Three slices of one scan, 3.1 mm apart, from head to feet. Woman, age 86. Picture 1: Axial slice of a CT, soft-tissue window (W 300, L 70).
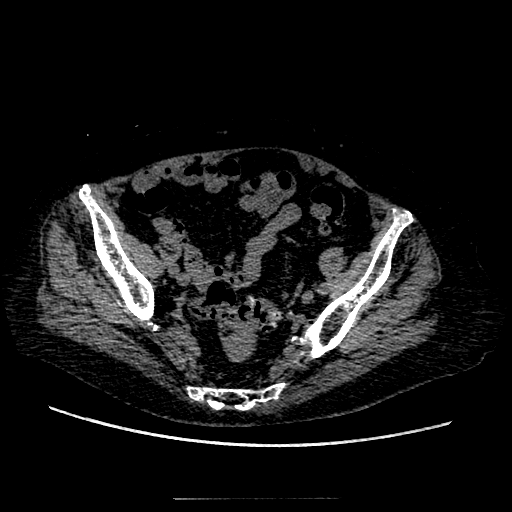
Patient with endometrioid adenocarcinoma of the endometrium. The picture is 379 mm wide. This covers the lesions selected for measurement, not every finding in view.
Edge of the outlined region in the uterus: 13 × 12 mm.
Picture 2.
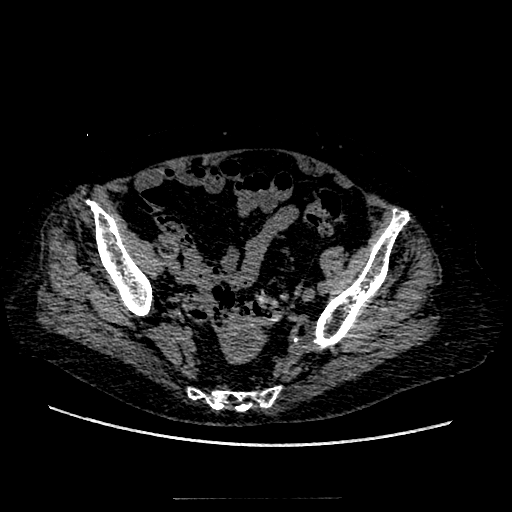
The picture shows the outlined region in the uterus, 25 × 24 mm, about 30 HU.
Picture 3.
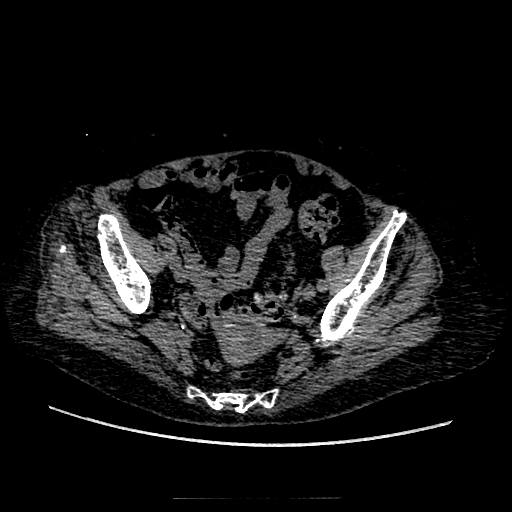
Outlined region in the uterus: 18 × 18 mm, averaging 35 HU.